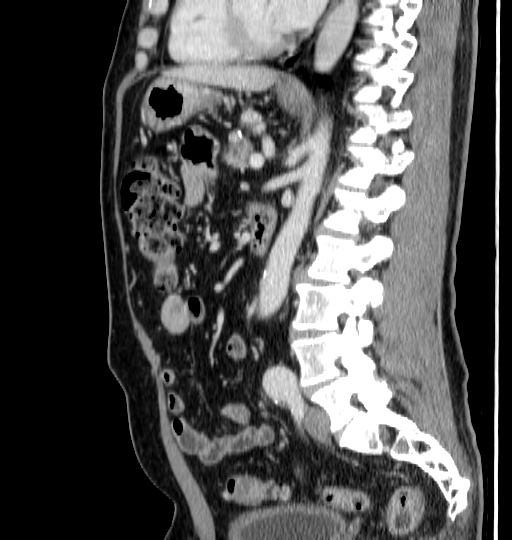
Contrast-enhanced CT (venous phase), sagittal reformat, soft-tissue window (W 350, L 50).
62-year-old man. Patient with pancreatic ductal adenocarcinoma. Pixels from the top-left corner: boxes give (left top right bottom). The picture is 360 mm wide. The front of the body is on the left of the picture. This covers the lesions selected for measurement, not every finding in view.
The region outlined as the pancreatic duct is seen; box (225 136 252 164).